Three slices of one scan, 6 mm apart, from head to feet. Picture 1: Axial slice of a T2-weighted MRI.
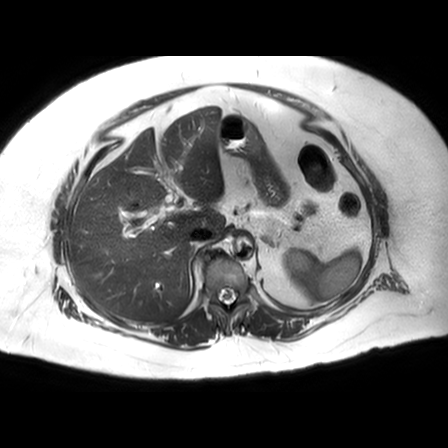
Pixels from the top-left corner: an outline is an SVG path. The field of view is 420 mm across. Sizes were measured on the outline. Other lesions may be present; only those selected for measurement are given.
Left adrenal lesion: 22 mm in long axis; outline M261 234H271L278 238L280 244L278 247L273 248L262 242L259 236Z.
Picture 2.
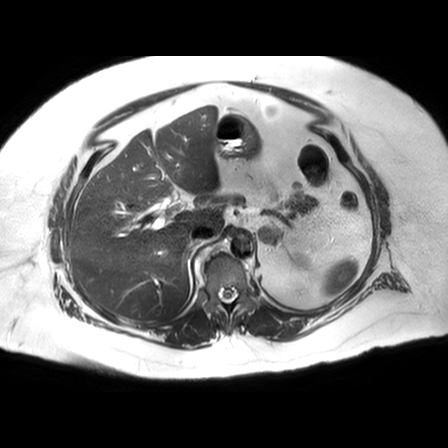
A left adrenal lesion is seen (27 × 20 mm); outline M267 224L275 225L283 231L284 234L283 240L280 244L275 246L265 244L257 238L256 234L257 230L261 226Z.
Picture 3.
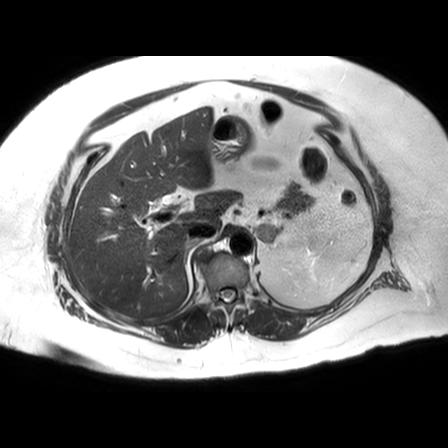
A left adrenal lesion is seen (23 mm in long axis); outline M265 222L273 224L278 229L277 238L274 243L270 244L261 242L256 237L255 234L257 226Z.